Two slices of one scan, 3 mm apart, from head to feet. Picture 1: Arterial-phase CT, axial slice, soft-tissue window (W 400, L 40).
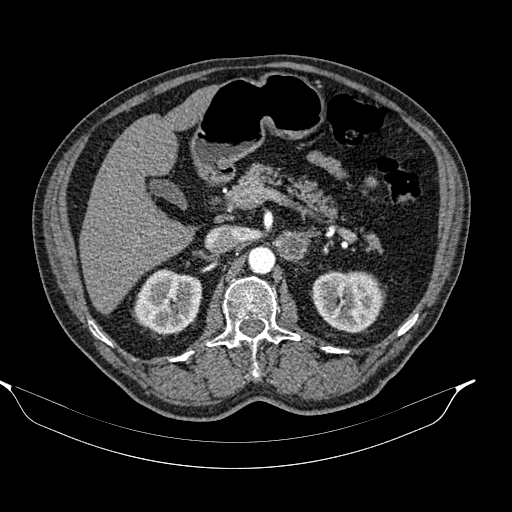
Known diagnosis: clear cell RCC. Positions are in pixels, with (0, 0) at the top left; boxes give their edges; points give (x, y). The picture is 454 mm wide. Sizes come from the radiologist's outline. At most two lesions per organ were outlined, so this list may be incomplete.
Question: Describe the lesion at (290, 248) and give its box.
Answer: Retroperitoneal lymph node, 28 mm in short axis, averaging 45 HU; box (left=274, top=230, right=306, bottom=260).
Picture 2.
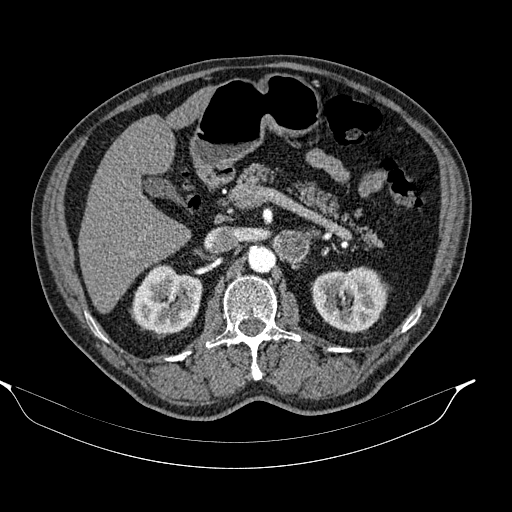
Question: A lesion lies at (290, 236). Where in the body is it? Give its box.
Answer: Retroperitoneal lymph node, 34 × 29 mm, averaging 45 HU; box (left=273, top=230, right=310, bottom=262).